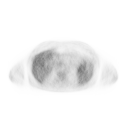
PET, axial slice, inverted gray scale from SUV 0 to 5.
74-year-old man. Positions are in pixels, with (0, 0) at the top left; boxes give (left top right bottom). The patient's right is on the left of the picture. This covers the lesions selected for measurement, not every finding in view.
A region outlined for the tumor in the tail of the pancreas is seen (mean SUV about 2.1); box (77 63 85 73).